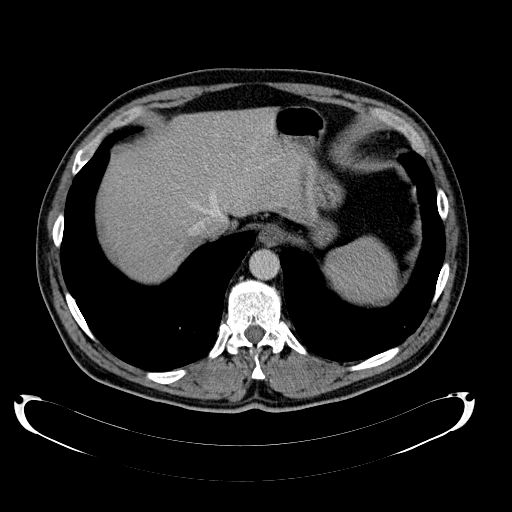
Picture 1: Axial slice of a venous-phase CT, soft-tissue window (W 360, L 60), mean of 3 thin slices.
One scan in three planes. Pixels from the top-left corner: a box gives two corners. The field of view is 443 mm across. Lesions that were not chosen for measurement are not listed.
- Hepatic lesion: 12 mm in long axis, averaging 25 HU; box x1=278 y1=206 x2=290 y2=214
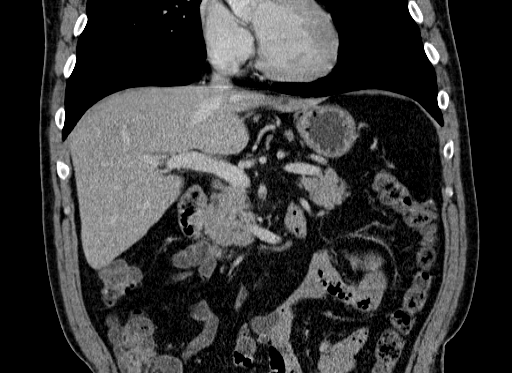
Picture 2: Contrast-enhanced CT (venous phase), coronal reformat, soft-tissue window (W 360, L 60).
- Hepatic lesion: 11 × 6 mm, mean 0 HU; box x1=278 y1=99 x2=290 y2=105
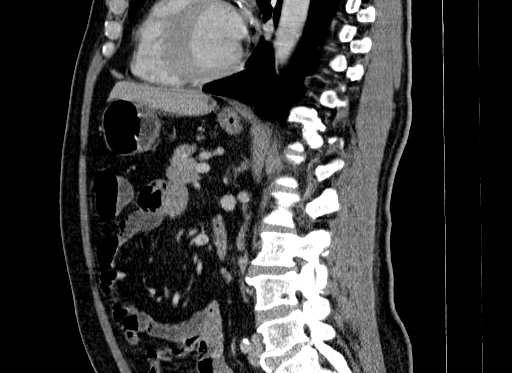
Picture 3: Venous-phase CT, sagittal reformat, soft-tissue window (W 360, L 60).
- Hepatic lesion: 8 × 7 mm; box x1=206 y1=99 x2=213 y2=105
Whole hepatic lesion: 12 × 7 mm across and 6 mm from top to bottom; volume about 0.3 mL.